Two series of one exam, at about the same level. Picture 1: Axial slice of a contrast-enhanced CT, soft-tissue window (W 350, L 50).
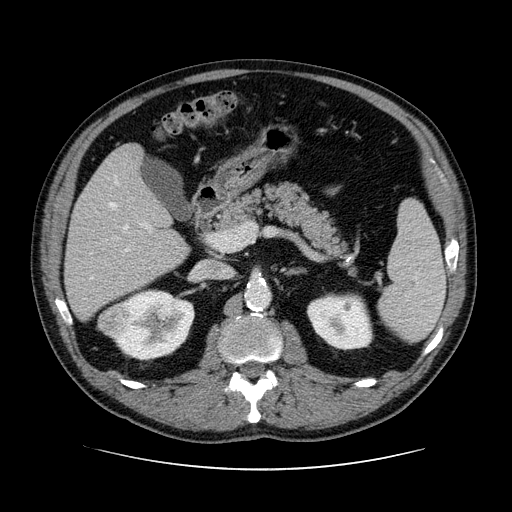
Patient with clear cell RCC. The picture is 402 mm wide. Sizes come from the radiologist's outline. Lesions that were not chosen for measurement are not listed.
FINDINGS: The picture shows a tumor in the right kidney, 27 mm in long axis, about 105 HU.
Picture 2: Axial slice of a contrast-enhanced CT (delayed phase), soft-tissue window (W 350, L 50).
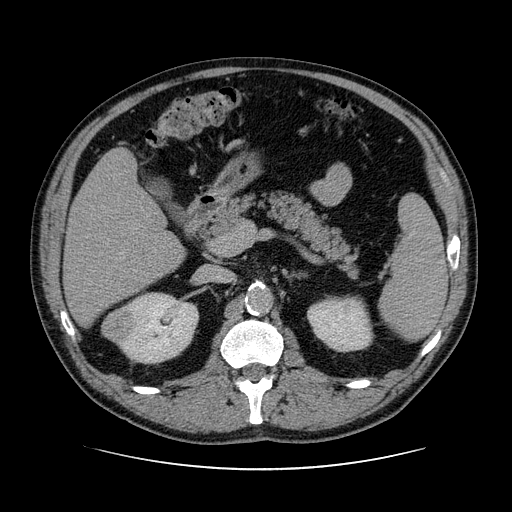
FINDINGS: The picture shows a tumor in the right kidney, 30 mm in long axis, mean 70 HU.
The tumor in the right kidney measures 105 HU on picture 1 and 70 HU on picture 2 (delayed phase).